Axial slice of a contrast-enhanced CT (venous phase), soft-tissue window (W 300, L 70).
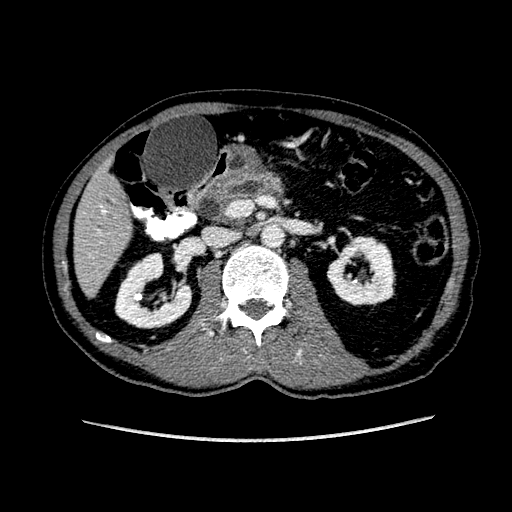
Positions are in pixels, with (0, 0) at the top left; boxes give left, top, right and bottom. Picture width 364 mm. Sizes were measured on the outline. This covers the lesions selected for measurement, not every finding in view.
FINDINGS: Pancreatic mass: 2.9 × 2.5 cm, about 50 HU; <box>228 144 260 180</box>.